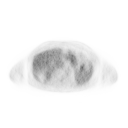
PET, axial slice, inverted gray scale from SUV 0 to 5.
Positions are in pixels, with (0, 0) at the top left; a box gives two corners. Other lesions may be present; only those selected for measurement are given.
Measured lesion:
- Region outlined for the pancreatic tail mass: mean SUV about 2.1; box x1=80 y1=64 x2=84 y2=70